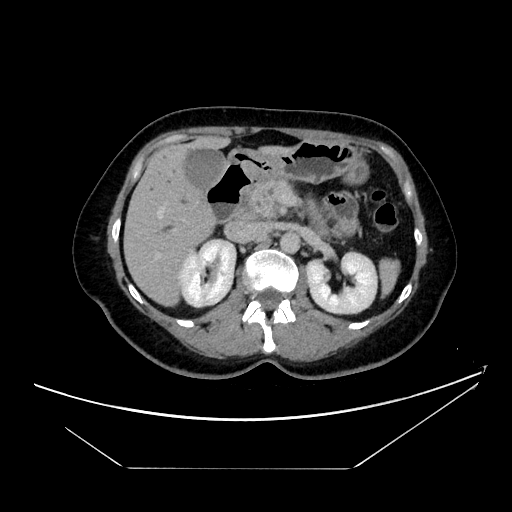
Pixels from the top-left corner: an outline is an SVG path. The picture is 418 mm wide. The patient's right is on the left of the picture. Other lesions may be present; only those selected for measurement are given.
The picture shows a tumor in the head of the pancreas, 29 × 21 mm, averaging 90 HU; outline M265 183H271L278 187V192L272 202L270 214L267 216H261L250 206L249 194L254 187Z.
Tissue diagnosis of the tumor in the head of the pancreas: ductal adenocarcinoma of the pancreas.
Venous-phase CT, axial slice, soft-tissue window (W 350, L 50).